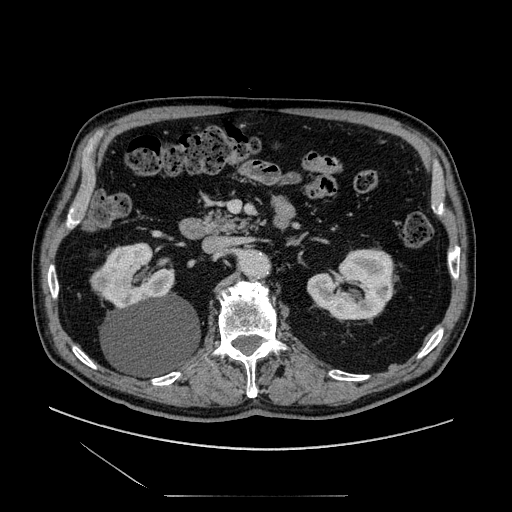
Picture 1: Venous-phase CT, axial slice, soft-tissue window (W 350, L 50).
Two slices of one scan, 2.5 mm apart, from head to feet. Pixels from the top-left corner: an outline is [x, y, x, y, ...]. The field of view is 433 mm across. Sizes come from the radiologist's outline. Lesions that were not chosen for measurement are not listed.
FINDINGS: The outer part of the right renal mass is seen (28 × 22 mm); outline [104, 267, 113, 267, 118, 269, 122, 277, 122, 285, 120, 291, 108, 292, 96, 290, 91, 284, 92, 273].
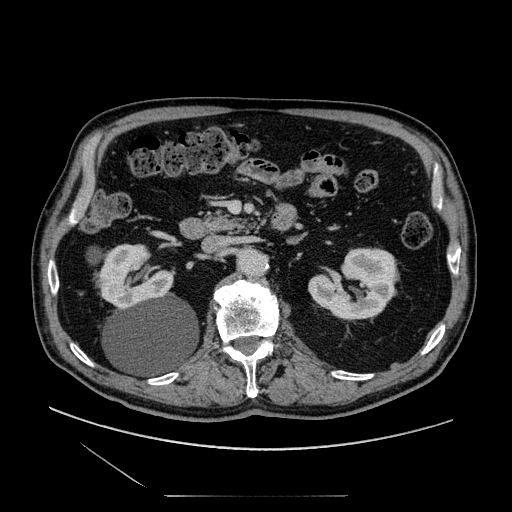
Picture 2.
FINDINGS: The picture shows the outer part of the right renal mass, 15 mm in long axis; outline [97, 271, 100, 274, 102, 283, 101, 286, 98, 288, 96, 287, 93, 278, 94, 272].